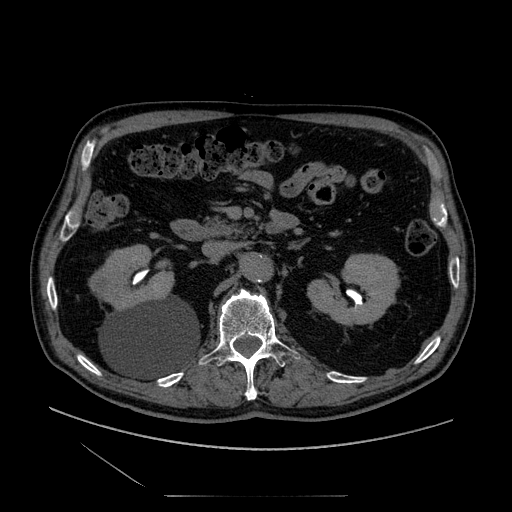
Picture 1: Axial slice of a delayed-phase CT, soft-tissue window.
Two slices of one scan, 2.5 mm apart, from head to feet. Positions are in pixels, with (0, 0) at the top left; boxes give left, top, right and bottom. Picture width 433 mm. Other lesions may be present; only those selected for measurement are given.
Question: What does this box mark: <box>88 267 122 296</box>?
Answer: Edge of the mass in the right kidney, 2.9 cm in long axis.
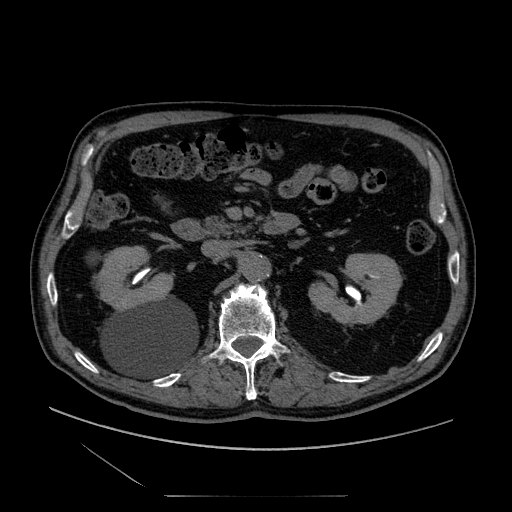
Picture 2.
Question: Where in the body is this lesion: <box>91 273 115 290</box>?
Answer: Outer part of the mass in the right kidney, 2.1 × 1.4 cm.